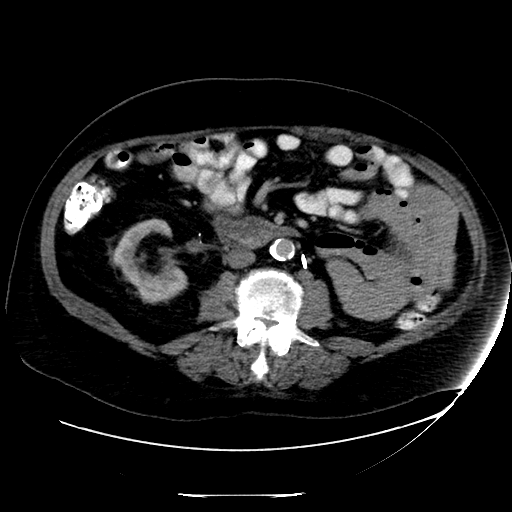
Picture 1: Contrast-enhanced CT, axial slice, soft-tissue window.
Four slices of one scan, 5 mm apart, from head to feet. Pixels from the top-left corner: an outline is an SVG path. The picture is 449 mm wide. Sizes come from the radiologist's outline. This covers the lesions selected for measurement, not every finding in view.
[{"finding": "right renal mass", "details": "36 × 24 mm", "outline": "M163 273L170 274L174 276L176 283L175 289L174 291L168 297L161 301L153 303L152 302H146L140 298L138 290L139 289V285L141 281L148 277Z"}]
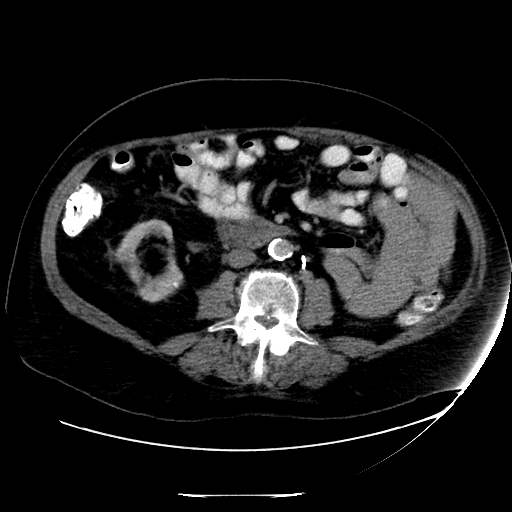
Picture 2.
[{"finding": "right renal mass", "details": "33 mm in long axis", "outline": "M162 274H169L174 278V287L172 292L165 298L154 302H149L143 299L140 290L142 284L148 280Z"}]
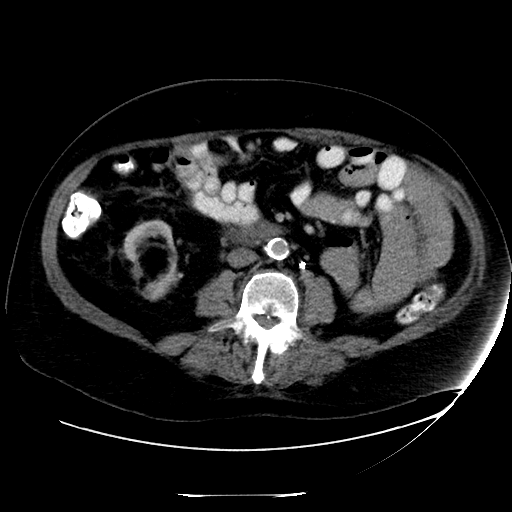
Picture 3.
[{"finding": "right renal mass", "details": "30 × 18 mm", "outline": "M161 275H167L171 276L172 279V285L170 290L160 299L152 302L147 300L143 296L142 292L145 285L157 276Z"}]
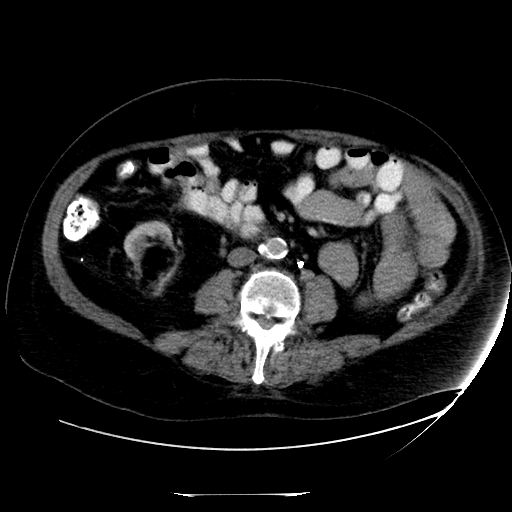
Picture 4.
[{"finding": "edge of the right renal mass", "details": "18 mm in long axis", "outline": "M162 278L164 281V287L162 292L156 295H151L149 291L150 284L156 279Z"}]